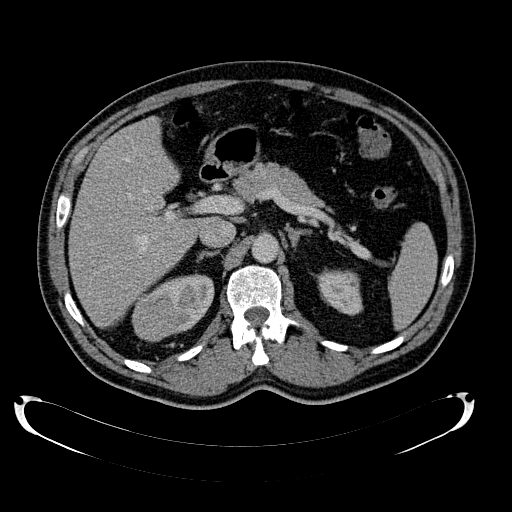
Venous-phase CT, axial slice, soft-tissue window (W 360, L 60), mean of 3 thin slices.
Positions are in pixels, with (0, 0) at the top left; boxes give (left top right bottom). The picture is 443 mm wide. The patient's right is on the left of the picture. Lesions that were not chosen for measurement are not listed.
Measured lesion: A right renal mass is seen (4.1 cm in long axis); box (133 296 175 341).
Pathology of the right renal mass: clear cell renal cell carcinoma.